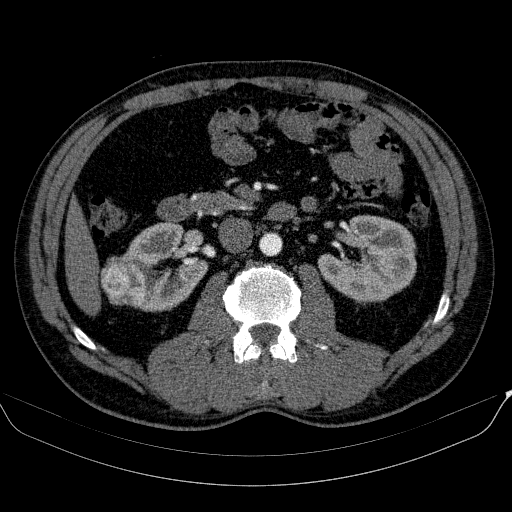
TECHNIQUE: Axial slice of a contrast-enhanced CT (arterial phase), soft-tissue window.
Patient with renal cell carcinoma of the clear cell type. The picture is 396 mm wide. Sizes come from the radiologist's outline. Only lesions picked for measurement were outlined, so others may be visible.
FINDINGS: Right renal mass: 4.0 cm in long axis.